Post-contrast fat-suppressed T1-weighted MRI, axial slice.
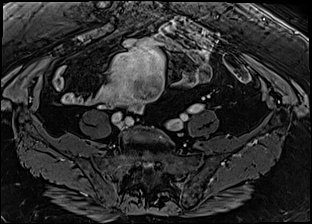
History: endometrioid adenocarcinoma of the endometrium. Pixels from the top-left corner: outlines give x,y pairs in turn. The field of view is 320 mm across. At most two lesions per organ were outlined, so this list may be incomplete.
FINDINGS: Uterus: 8.6 × 6.2 cm; outline (152,37,165,59,164,85,160,96,154,101,130,105,110,105,96,100,100,88,107,82,107,72,114,55,127,51,140,38).